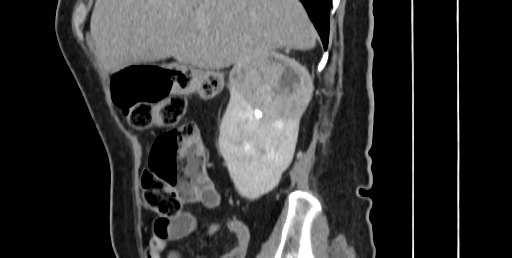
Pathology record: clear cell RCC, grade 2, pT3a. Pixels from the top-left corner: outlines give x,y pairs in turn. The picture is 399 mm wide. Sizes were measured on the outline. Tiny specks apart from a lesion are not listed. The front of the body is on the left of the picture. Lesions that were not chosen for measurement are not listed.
FINDINGS: Mass in the right kidney: 66 mm in long axis; outline (260,50,277,50,302,65,310,77,311,92,301,116,293,118,262,116,261,110,250,105,228,83,235,62).
Contrast-enhanced CT (delayed phase), sagittal reformat, soft-tissue window (W 400, L 50).